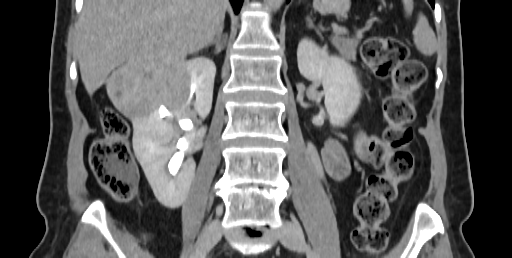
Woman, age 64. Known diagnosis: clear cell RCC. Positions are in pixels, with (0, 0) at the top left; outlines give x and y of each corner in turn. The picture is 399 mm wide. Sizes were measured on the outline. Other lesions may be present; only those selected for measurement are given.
A tumor in the right kidney is seen (7.0 × 4.8 cm); <outline>134 56 170 56 189 62 193 67 189 93 183 103 157 105 151 115 124 115 111 101 107 92 107 81 112 71</outline>.
Delayed-phase CT, coronal reformat, soft-tissue window.